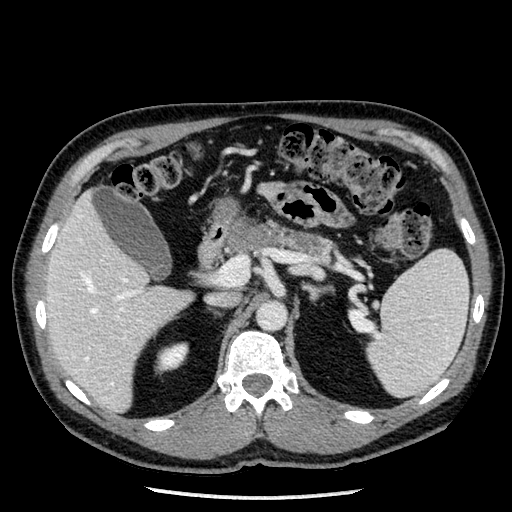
Picture 1: Axial slice of a venous-phase CT, soft-tissue window (W 350, L 50).
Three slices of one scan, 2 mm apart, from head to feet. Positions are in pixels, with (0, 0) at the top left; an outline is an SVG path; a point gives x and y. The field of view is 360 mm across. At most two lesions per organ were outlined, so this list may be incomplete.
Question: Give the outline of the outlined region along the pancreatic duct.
Answer: Outline M248 217L263 223L281 236L297 231L317 235L325 243V250L319 255H310L279 244L256 250L239 251L228 245L226 235L236 219Z.
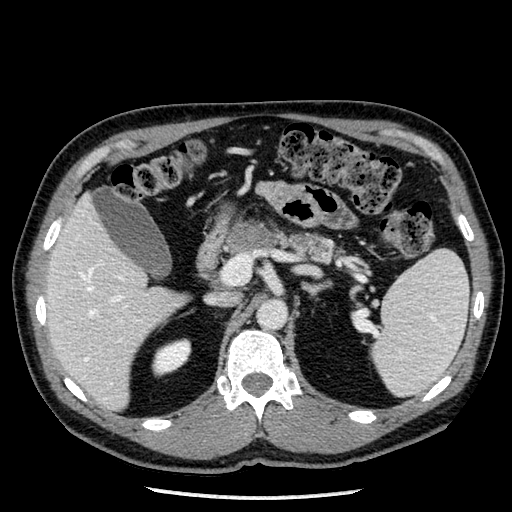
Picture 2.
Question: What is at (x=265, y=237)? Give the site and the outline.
Answer: Outlined region along the pancreatic duct (part 1 of 2); outline M242 221H252L272 232L276 239V245L265 249L236 252L228 247L227 237L234 224Z.
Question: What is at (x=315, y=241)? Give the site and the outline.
Answer: Outlined region along the pancreatic duct (part 2 of 2); outline M294 233H298L307 237L313 235L323 237L328 242V251L323 256H311L305 251H300L291 246L289 243V237Z.
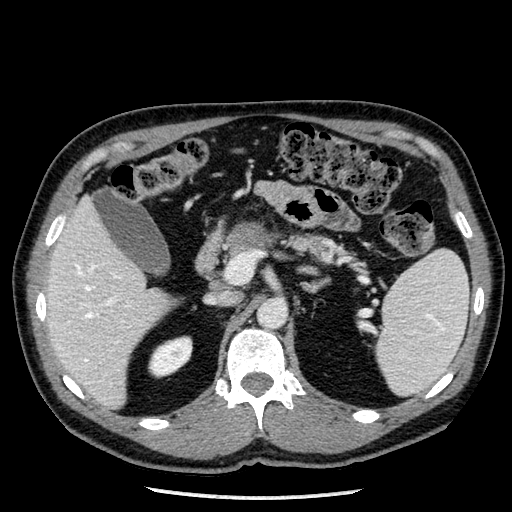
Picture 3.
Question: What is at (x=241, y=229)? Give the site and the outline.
Answer: Outlined region along the pancreatic duct (part 1 of 2); outline M251 221L256 222L265 228L268 235L267 241L237 254H230L226 239L235 224Z.
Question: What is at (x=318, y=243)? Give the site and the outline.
Answer: Outlined region along the pancreatic duct (part 2 of 2); outline M308 235L319 236L322 238L324 244L329 246V252L324 256L314 255L302 246V240L304 236Z.